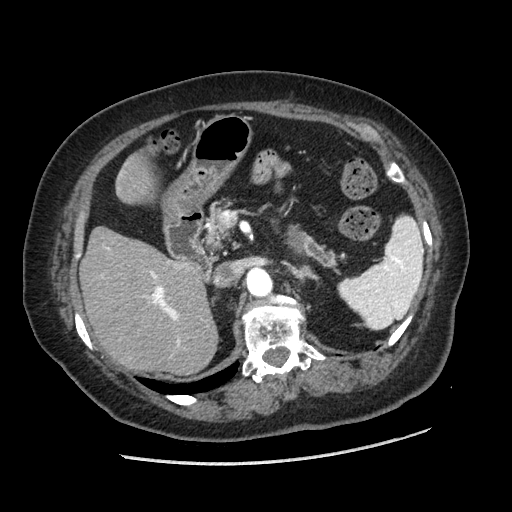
Picture 1: Contrast-enhanced CT, axial slice, soft-tissue window (W 400, L 50).
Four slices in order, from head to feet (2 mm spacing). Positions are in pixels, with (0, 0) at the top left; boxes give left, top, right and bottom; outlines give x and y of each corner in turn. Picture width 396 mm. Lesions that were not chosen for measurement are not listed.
Pancreatic mass (part 1 of 2): 14 × 6 mm; <outline>273 218 277 218 281 231 280 234 276 234 273 229</outline>. Pancreatic mass (part 2 of 2): 24 mm in long axis; <outline>290 224 296 224 300 225 304 232 303 247 300 252 294 251 288 242 287 229 288 225</outline>.
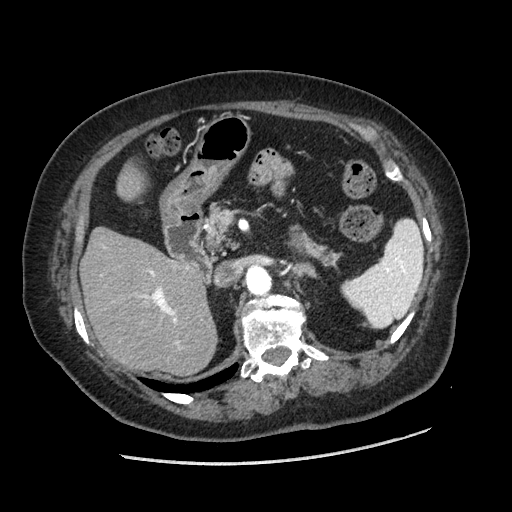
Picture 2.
Edge of the pancreatic mass: 22 × 12 mm; <outline>291 225 299 225 302 227 304 235 303 250 297 250 291 242 289 228</outline>.
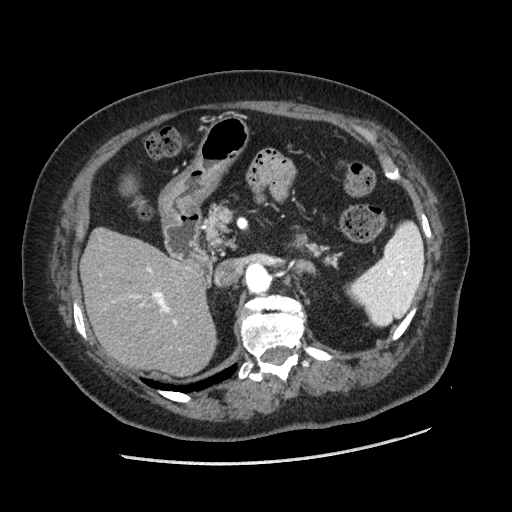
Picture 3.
Outer part of the pancreatic mass: 20 mm in long axis; <outline>292 225 299 225 301 232 306 235 306 240 301 249 297 249 293 244 295 233 290 228</outline>.
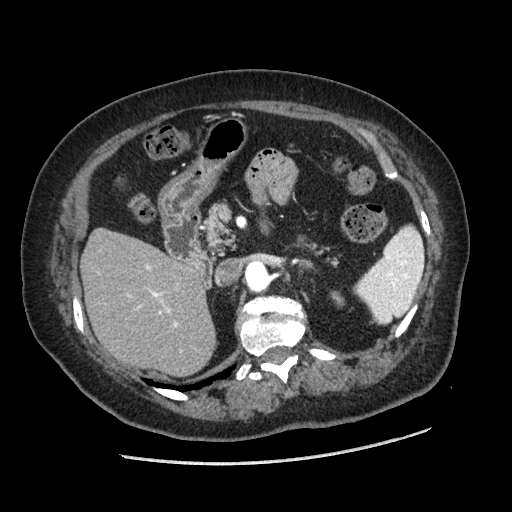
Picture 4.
The outer part of the pancreatic mass is seen (10 mm in long axis); <box>296 235 305 247</box>.